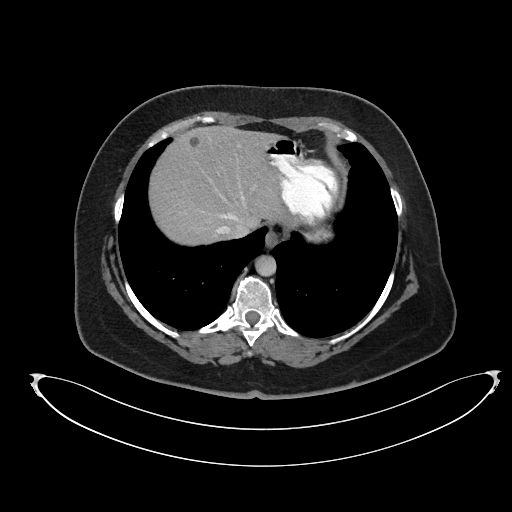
Picture 1: Contrast-enhanced CT (venous phase), axial slice, soft-tissue window (W 400, L 50), mean of 3 thin slices.
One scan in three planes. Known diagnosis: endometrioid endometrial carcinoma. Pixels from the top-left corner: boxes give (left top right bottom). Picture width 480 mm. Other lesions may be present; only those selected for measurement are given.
FINDINGS: Hepatic lesion: 1.1 × 1.1 cm, about 10 HU; box (189 136 199 146).
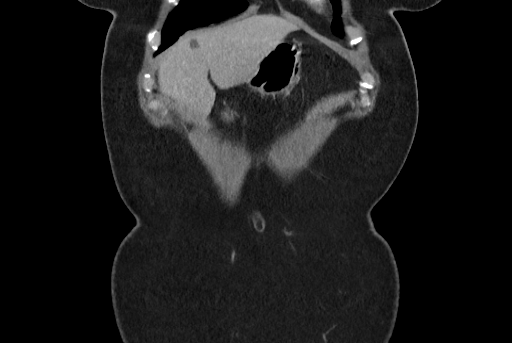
Picture 2: Coronal reformat of a venous-phase CT, soft-tissue window (W 400, L 50).
FINDINGS: Hepatic lesion: 1.2 × 1.1 cm, averaging 5 HU; box (189 38 200 48).
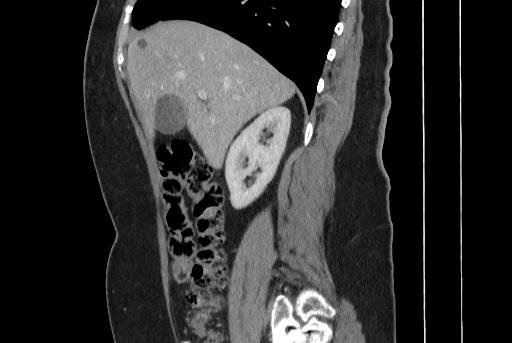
Picture 3: Contrast-enhanced CT (venous phase), sagittal reformat, soft-tissue window (W 400, L 50).
FINDINGS: The picture shows a hepatic lesion, 1.1 × 1.0 cm, mean 10 HU; box (136 38 146 48).
Whole hepatic lesion: 1.1 × 1.1 cm across and 1.0 cm from top to bottom; volume about 0.6 mL.